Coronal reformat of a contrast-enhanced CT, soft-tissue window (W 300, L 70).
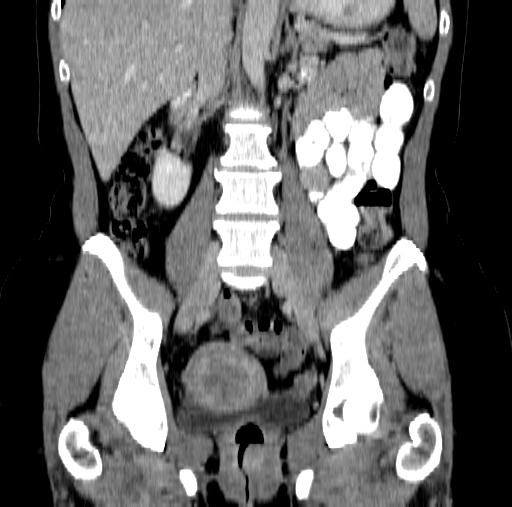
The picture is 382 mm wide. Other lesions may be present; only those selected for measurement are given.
The picture shows the tumor-bearing uterus, 6.6 × 5.7 cm, about 70 HU.
Tissue diagnosis of the tumor in the uterus: endometrioid endometrial carcinoma.